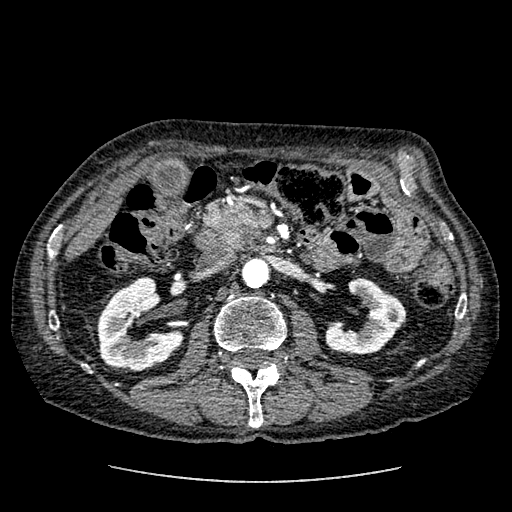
Picture 1: Axial slice of a contrast-enhanced CT (arterial phase), soft-tissue window (W 350, L 50).
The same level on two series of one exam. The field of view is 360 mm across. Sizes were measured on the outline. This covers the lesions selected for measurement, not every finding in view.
The picture shows a pancreatic head mass, 2.9 × 2.7 cm, about 90 HU.
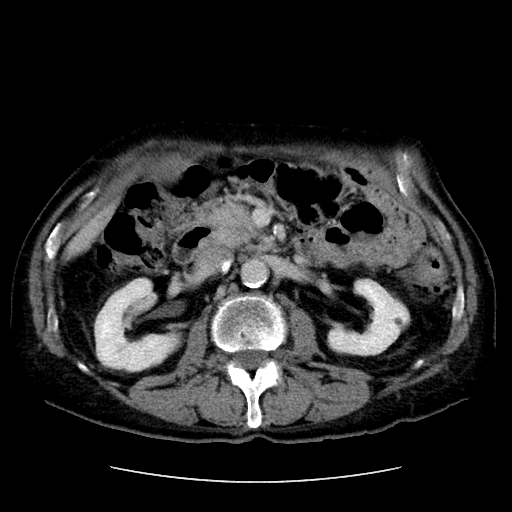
Picture 2: Axial slice of a contrast-enhanced CT (venous phase), soft-tissue window (W 300, L 70).
The picture shows a pancreatic head mass, 3.4 × 3.3 cm, averaging 90 HU.
The pancreatic head mass measures 90 HU on picture 1 (arterial phase) and 90 HU on picture 2 (venous phase).
Pathology of the pancreatic head mass: pancreatic ductal adenocarcinoma.